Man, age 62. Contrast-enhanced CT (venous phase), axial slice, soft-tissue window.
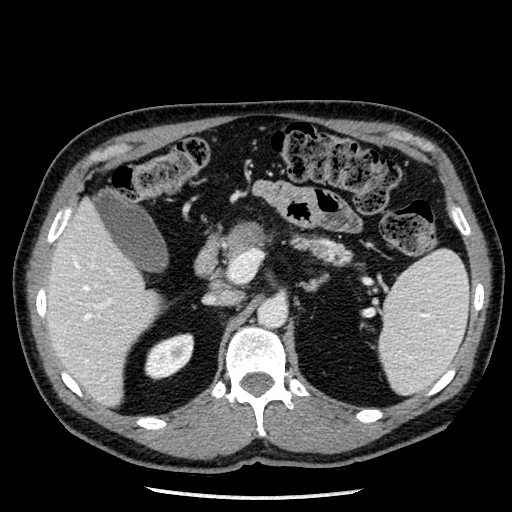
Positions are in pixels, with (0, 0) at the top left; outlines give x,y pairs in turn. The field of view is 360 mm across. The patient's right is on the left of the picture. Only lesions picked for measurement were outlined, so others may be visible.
The picture shows the outlined region along the pancreatic duct (part 1 of 2), outline (244,222,253,222,259,224,263,227,264,237,252,247,244,251,234,251,228,247,227,237,231,229,238,224). The picture shows the outlined region along the pancreatic duct (part 2 of 2), outline (313,241,322,242,327,244,329,246,329,252,325,256,322,257,318,257,314,254,311,249,308,246,308,244,309,242).